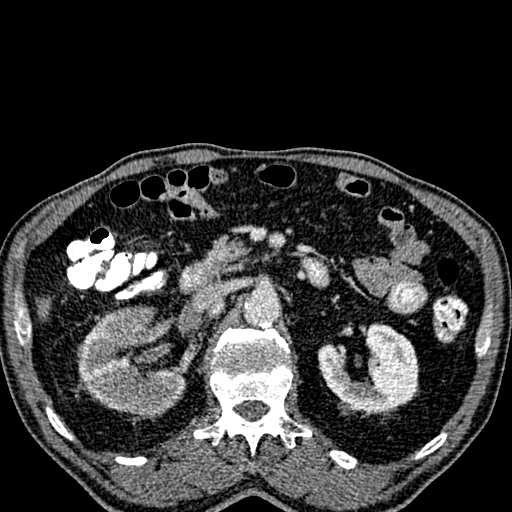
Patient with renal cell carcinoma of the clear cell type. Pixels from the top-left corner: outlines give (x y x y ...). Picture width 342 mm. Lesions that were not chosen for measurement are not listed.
FINDINGS:
1. Outlined region in the right kidney (part 1 of 2): 7.6 × 7.3 cm, averaging 85 HU; outline (148 306 154 308 155 312 149 327 165 318 172 318 174 322 167 332 154 339 123 348 115 356 128 360 140 372 167 371 182 377 184 384 183 392 164 411 149 414 118 410 103 405 85 388 80 375 79 350 89 331 105 315 122 308).
2. Outlined region in the right kidney (part 2 of 2): 2.1 cm in long axis; outline (191 303 195 304 200 309 199 323 194 328 182 332 180 330 178 323 179 315 185 304).
Axial slice of a venous-phase CT, soft-tissue window (W 360, L 60).